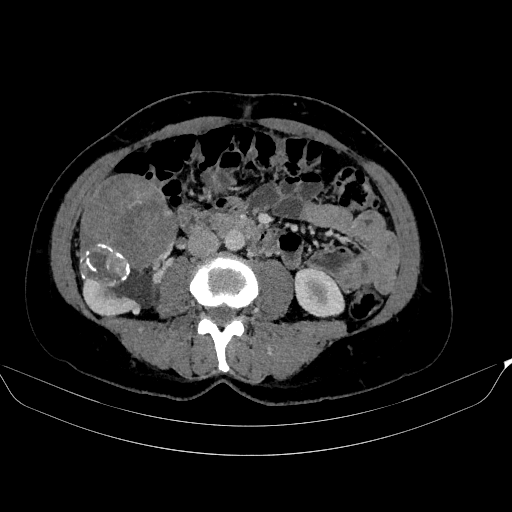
TECHNIQUE: Venous-phase CT, axial slice, soft-tissue window (W 300, L 70).
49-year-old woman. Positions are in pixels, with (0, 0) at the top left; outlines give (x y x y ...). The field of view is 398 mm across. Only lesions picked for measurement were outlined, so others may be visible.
FINDINGS:
1. Right renal lesion: 4.3 × 3.0 cm; outline (93 244 108 246 126 260 129 268 128 275 121 283 111 286 83 278 79 267 79 255 81 248 84 245).
2. A tumor in the right kidney is seen (7.6 cm in long axis); outline (132 174 151 181 159 188 175 214 178 229 175 237 162 256 150 265 136 267 109 246 82 239 81 221 87 201 100 182 115 175).
IMPRESSION: Tissue diagnosis of the tumor in the right kidney: renal cell carcinoma of the clear cell type.